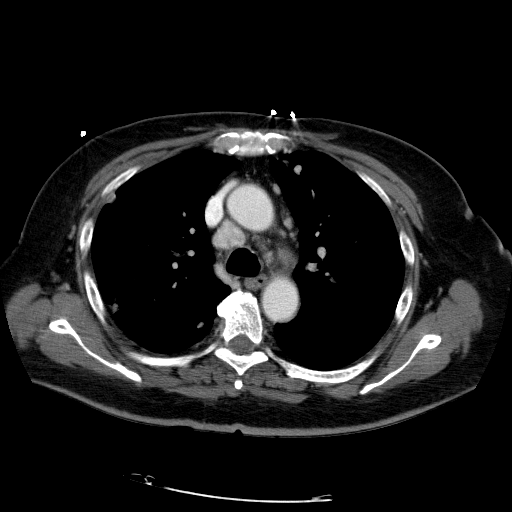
Picture 1: Axial slice of a contrast-enhanced CT through the chest, soft-tissue window (W 400, L 90), mean of 3 thin slices.
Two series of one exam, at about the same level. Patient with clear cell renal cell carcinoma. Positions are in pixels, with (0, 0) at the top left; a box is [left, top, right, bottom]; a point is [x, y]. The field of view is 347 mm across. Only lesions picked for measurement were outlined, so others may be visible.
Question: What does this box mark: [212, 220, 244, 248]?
Answer: Mediastinal lymph node, 2.3 × 1.9 cm, mean 155 HU.
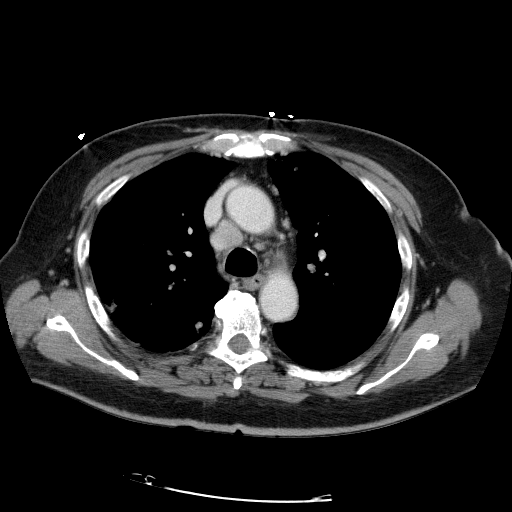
Picture 2: Contrast-enhanced CT, axial slice through the chest, soft-tissue window (W 350, L 50), mean of 3 thin slices.
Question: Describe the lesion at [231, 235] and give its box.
Answer: Mediastinal lymph node, 2.3 × 1.9 cm, about 110 HU; box [210, 219, 242, 249].
Mean attenuation of the mediastinal lymph node: 155 HU on picture 1 and 110 HU on picture 2.